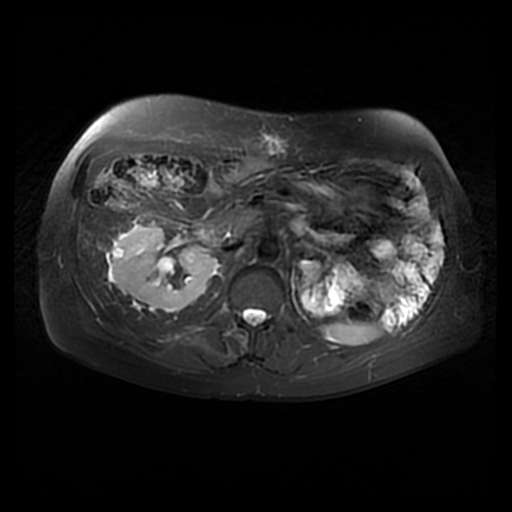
Axial slice of a fat-suppressed T2-weighted MRI.
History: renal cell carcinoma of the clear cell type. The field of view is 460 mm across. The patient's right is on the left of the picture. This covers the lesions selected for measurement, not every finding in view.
Measured lesion: The picture shows a right renal mass, 12 mm in long axis.